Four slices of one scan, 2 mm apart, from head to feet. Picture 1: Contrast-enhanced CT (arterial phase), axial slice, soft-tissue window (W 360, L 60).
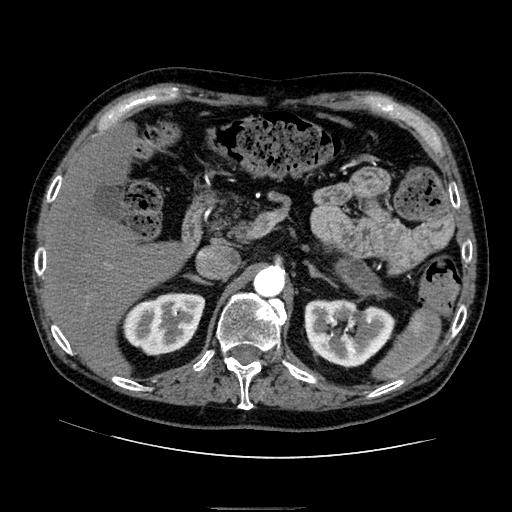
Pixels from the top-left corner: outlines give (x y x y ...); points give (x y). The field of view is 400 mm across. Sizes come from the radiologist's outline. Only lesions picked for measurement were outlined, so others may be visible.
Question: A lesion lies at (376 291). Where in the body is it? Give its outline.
Answer: Outer part of the tumor in the pancreas, 5.3 × 2.3 cm; outline (345 257 360 259 370 267 384 287 395 296 375 297 363 294 347 286 336 274 336 264 338 259).
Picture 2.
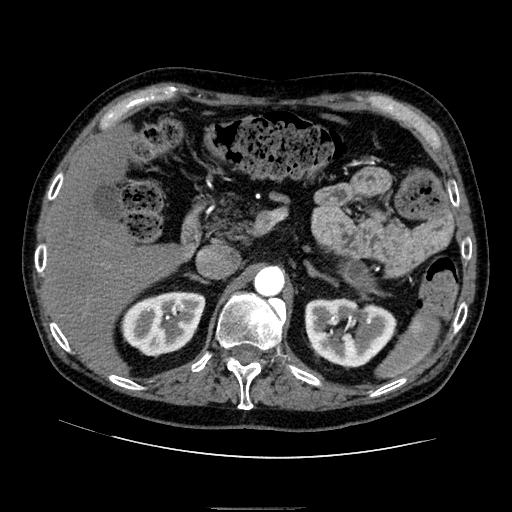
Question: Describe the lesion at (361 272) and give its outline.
Answer: Outer part of the tumor in the pancreas, 4.6 × 2.0 cm; outline (348 259 362 260 373 272 380 288 389 294 389 296 380 297 349 283 341 276 340 265).
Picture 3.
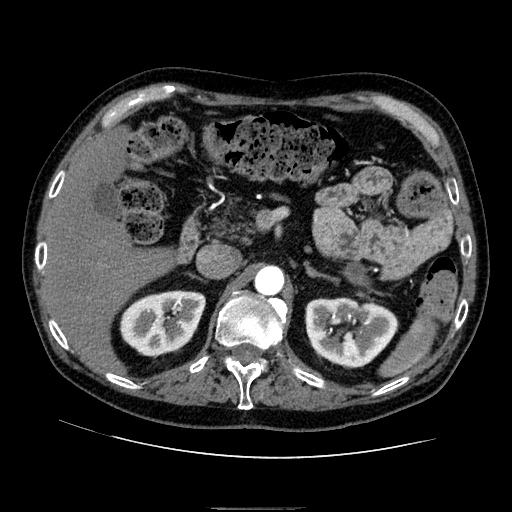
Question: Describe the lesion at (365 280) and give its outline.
Answer: Edge of the tumor in the pancreas, 2.8 × 1.7 cm; outline (350 262 362 263 366 267 372 283 371 288 368 289 353 283 341 275 341 270).
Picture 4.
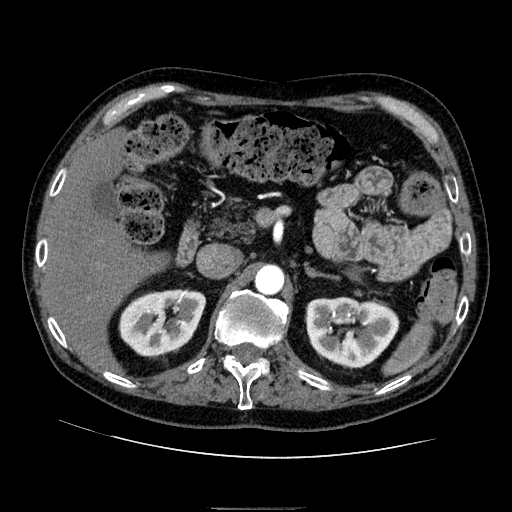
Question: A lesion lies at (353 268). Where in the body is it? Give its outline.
Answer: Edge of the tumor in the pancreas, 2.1 cm in long axis; outline (348 265 359 265 362 267 364 272 365 283 363 285 345 276 341 272 342 269).